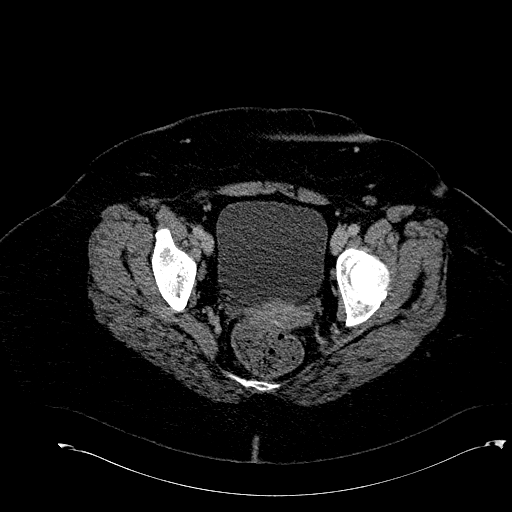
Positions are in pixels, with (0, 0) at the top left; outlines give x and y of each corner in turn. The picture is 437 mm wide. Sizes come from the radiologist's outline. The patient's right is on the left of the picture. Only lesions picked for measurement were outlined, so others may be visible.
FINDINGS: Outlined region in the uterus: 2.2 × 1.4 cm, about 45 HU; <outline>278 309 285 309 296 313 299 316 299 320 294 324 285 326 282 325 275 318 275 312</outline>.
CT, axial slice, soft-tissue window (W 300, L 70).